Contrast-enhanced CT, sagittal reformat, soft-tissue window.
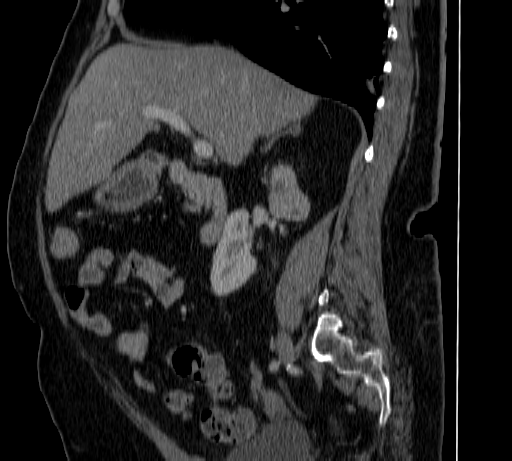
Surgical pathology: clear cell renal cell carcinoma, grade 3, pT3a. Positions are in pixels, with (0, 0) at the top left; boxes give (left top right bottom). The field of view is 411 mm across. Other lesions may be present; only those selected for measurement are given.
[{"finding": "tumor in the right kidney", "details": "49 × 33 mm", "box": "(267 163 310 220)"}]